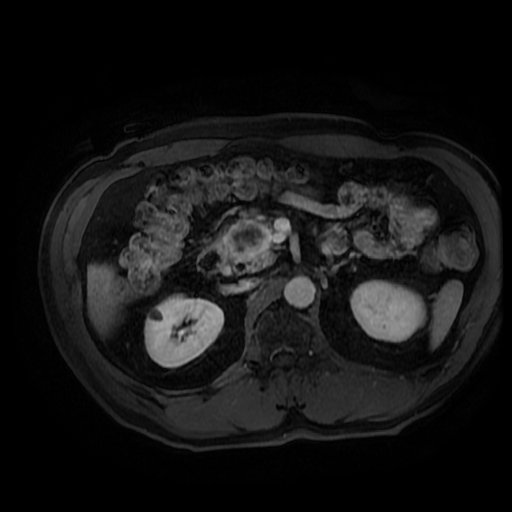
Picture 1: Post-contrast fat-suppressed T1-weighted MRI, axial slice.
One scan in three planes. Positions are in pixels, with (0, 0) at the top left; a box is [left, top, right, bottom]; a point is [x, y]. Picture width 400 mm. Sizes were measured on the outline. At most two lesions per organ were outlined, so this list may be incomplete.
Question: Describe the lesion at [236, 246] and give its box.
Answer: Tumor in the head of the pancreas, 41 mm in long axis; box [222, 219, 272, 257].
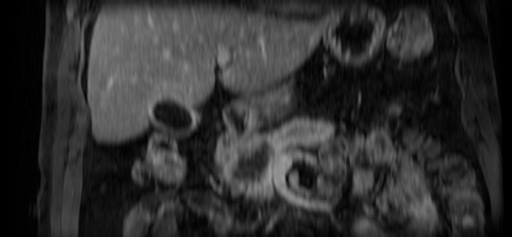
Picture 2: Post-contrast fat-suppressed T1-weighted MRI, coronal reformat.
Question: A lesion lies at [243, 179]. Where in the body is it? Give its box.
Answer: Tumor in the head of the pancreas, 54 × 44 mm; box [222, 133, 281, 196].
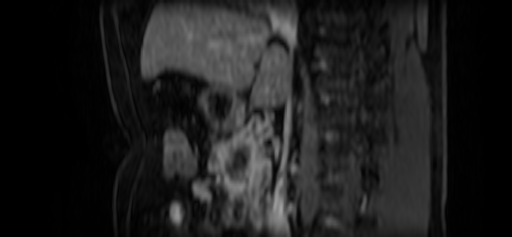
Picture 3: Sagittal reformat of a post-contrast fat-suppressed T1-weighted MRI.
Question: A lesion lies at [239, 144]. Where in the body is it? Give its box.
Answer: Tumor in the head of the pancreas, 51 × 31 mm; box [218, 133, 257, 196].
In three dimensions the tumor in the head of the pancreas is 41 × 30 × 51 mm (long axis, short axis, height), with a volume near 32 mL.
Pathology of the tumor in the head of the pancreas: pancreatic ductal adenocarcinoma.